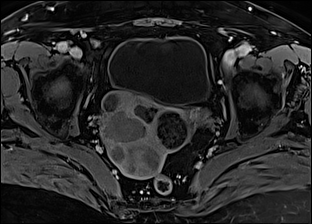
Picture 1: Axial slice of a post-contrast fat-suppressed T1-weighted MRI.
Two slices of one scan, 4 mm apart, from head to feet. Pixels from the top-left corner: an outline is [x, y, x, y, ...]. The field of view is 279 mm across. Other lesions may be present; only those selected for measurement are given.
FINDINGS: The uterus with the tumor inside it is seen (87 × 72 mm); outline [111, 91, 128, 91, 183, 109, 189, 118, 192, 130, 190, 142, 168, 154, 160, 170, 152, 177, 140, 179, 126, 176, 107, 153, 100, 128, 103, 119, 102, 100].
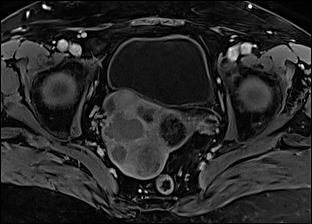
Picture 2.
FINDINGS: The uterus with the tumor inside it is seen (85 mm in long axis); outline [132, 91, 143, 100, 184, 112, 191, 122, 191, 136, 182, 145, 170, 152, 160, 172, 152, 178, 141, 179, 126, 175, 108, 156, 101, 131, 107, 117, 102, 104, 105, 96, 113, 92].
IMPRESSION: Tissue diagnosis of the tumor in the uterus: endometrial carcinoma, endometrioid type.